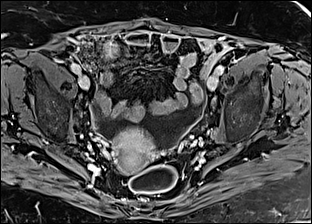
Picture 1: Post-contrast fat-suppressed T1-weighted MRI, axial slice.
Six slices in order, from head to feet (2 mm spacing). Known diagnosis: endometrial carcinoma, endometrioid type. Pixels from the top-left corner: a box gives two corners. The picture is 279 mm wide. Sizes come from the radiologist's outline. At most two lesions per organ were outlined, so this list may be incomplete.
FINDINGS: Uterus (wall and tumor together): 44 mm in long axis; box x1=113 y1=127 x2=155 y2=174.
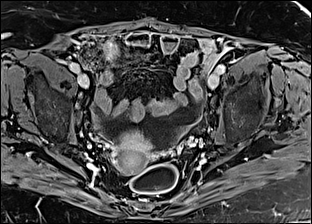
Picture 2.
FINDINGS: The picture shows the uterus, 42 × 31 mm; box x1=116 y1=130 x2=152 y2=175.
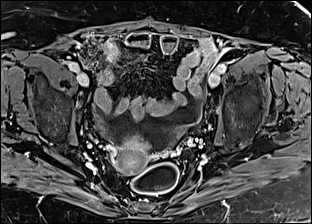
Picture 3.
FINDINGS: The uterus is seen (38 mm in long axis); box x1=115 y1=135 x2=151 y2=175.
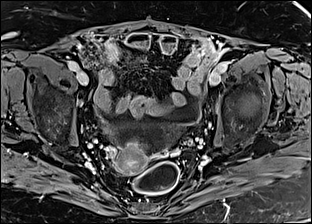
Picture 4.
FINDINGS: Outer part of the uterus: 33 mm in long axis; box x1=115 y1=142 x2=148 y2=174.
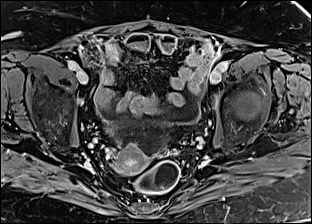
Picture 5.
FINDINGS: Outer part of the uterus: 33 × 28 mm; box x1=114 y1=143 x2=149 y2=175.
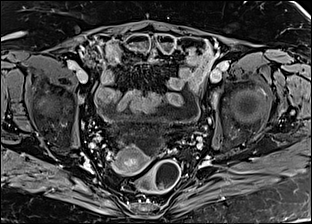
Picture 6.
FINDINGS: The outer part of the uterus is seen (35 mm in long axis); box x1=112 y1=144 x2=150 y2=175.